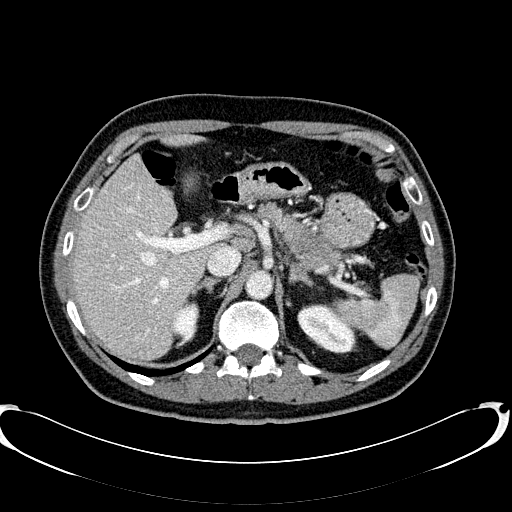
Picture 1: CT, axial slice, soft-tissue window (W 350, L 50).
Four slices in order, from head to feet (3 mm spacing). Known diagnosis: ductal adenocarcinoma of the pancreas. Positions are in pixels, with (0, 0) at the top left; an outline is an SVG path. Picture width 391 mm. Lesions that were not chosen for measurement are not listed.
- Pancreatic mass: 41 mm in long axis; outline M296 227H304L319 238L330 242L337 251L336 261L314 269H306L291 246V231Z
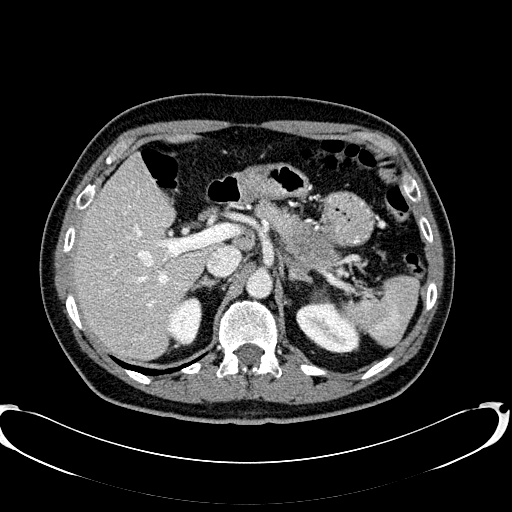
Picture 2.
- Pancreatic mass: 39 × 29 mm; outline M304 225L328 242L334 250L333 259L323 266L311 269L299 268L292 258L291 233L293 227Z
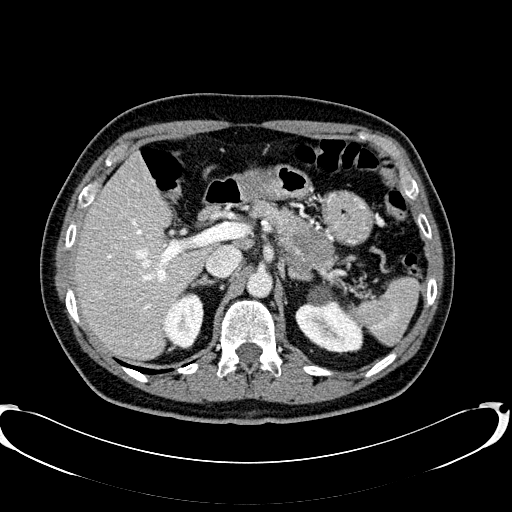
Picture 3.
- Pancreatic mass: 37 × 35 mm; outline M311 225L330 240L333 247V254L327 262L321 265H314L305 271H298L292 265L288 246L292 234L298 226Z
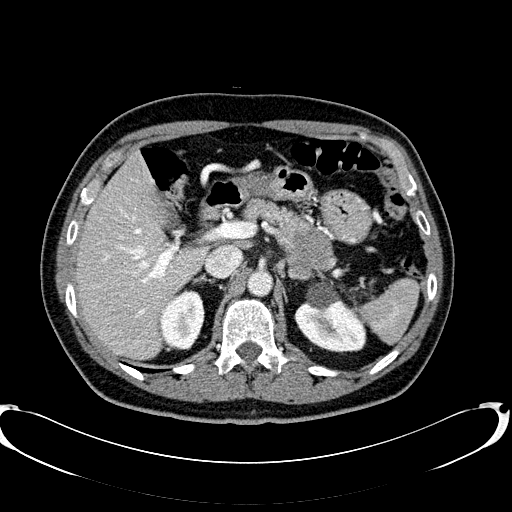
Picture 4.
- Pancreatic mass: 42 mm in long axis; outline M307 227L327 240L333 255L329 269H322L317 266L307 273H297L292 271L288 263L287 249L289 233L292 228Z